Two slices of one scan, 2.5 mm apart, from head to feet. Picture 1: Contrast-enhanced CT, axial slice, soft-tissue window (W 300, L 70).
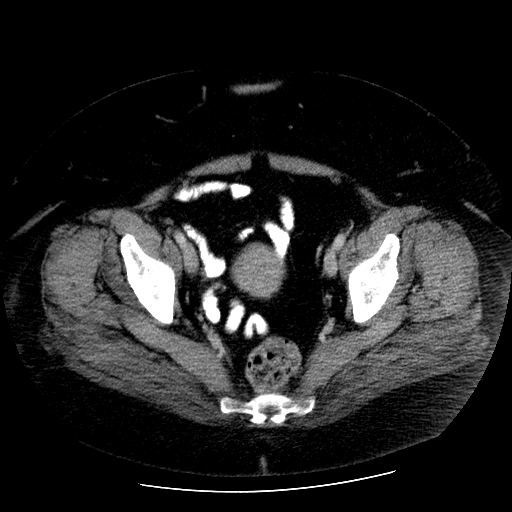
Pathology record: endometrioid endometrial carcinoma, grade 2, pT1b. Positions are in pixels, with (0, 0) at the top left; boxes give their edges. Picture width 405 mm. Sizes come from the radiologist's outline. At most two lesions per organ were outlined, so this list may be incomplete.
FINDINGS: The picture shows the outer part of the uterine tumor, 13 × 11 mm; box (left=252, top=264, right=266, bottom=277).
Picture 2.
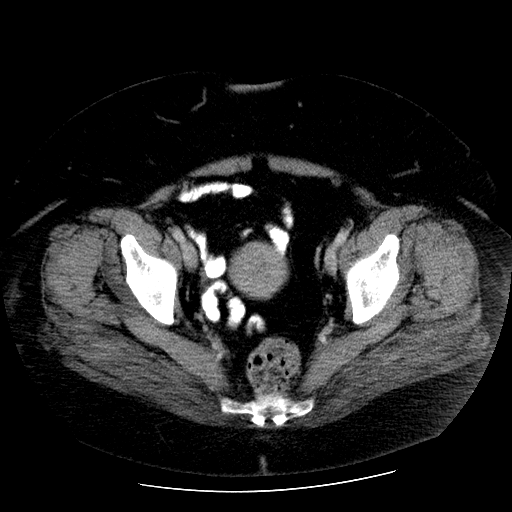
FINDINGS: The picture shows a uterine tumor, 26 mm in long axis, mean 75 HU; box (left=244, top=256, right=275, bottom=285).